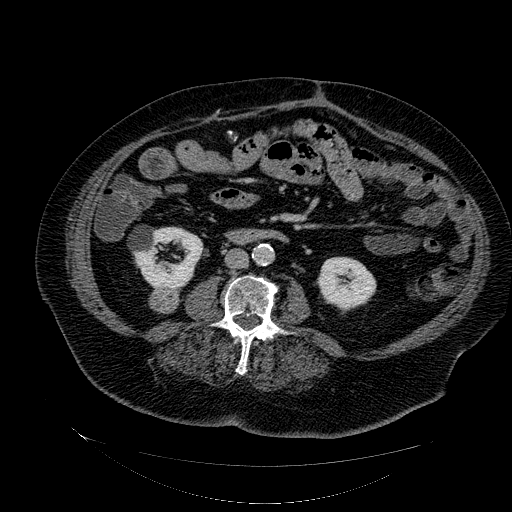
Picture 1: Axial slice of a contrast-enhanced CT, soft-tissue window (W 400, L 90), mean of 5 thin slices.
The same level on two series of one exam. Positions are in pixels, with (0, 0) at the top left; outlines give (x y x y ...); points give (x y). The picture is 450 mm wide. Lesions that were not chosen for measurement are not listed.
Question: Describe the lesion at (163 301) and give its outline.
Answer: Mass in the right kidney, 27 × 25 mm, about 90 HU; outline (163 286 172 287 177 291 178 296 178 304 176 309 167 313 158 312 151 309 149 302 149 298 154 289).
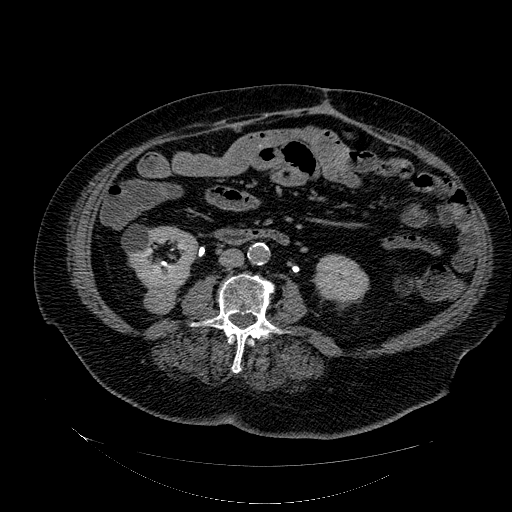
Picture 2: Axial slice of a delayed-phase CT, soft-tissue window (W 400, L 90), mean of 5 thin slices.
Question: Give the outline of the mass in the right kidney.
Answer: Outline (160 283 167 284 173 287 175 292 175 300 173 306 169 311 163 314 158 314 153 313 146 309 144 305 144 297 150 287), 31 × 27 mm, about 75 HU.
Mean attenuation of the mass in the right kidney: 90 HU on picture 1 and 75 HU on picture 2 (delayed phase).
The mass in the right kidney proved to be clear cell renal cell carcinoma.